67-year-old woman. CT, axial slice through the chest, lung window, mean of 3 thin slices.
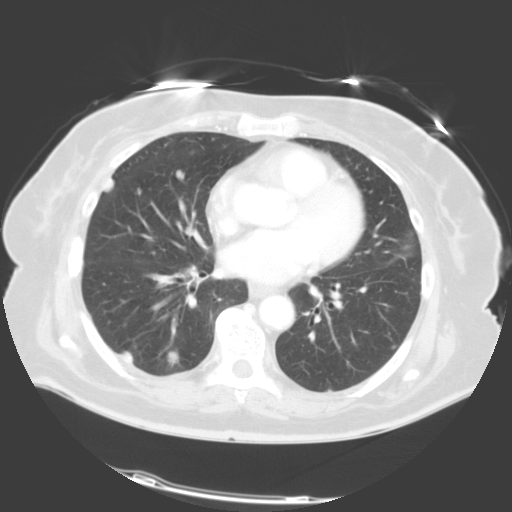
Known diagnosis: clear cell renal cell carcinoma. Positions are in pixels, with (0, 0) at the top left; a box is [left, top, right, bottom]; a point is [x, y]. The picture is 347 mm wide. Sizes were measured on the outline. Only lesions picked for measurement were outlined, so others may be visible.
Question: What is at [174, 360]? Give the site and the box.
Answer: Lesion in the right lung, 9 mm in long axis; box [167, 351, 178, 363].